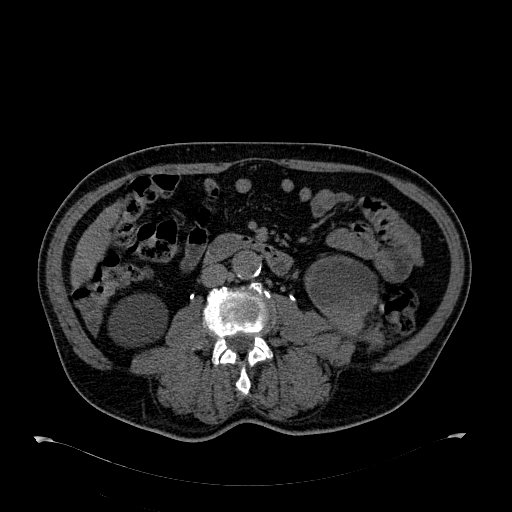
Picture 1: Delayed-phase CT, axial slice, soft-tissue window (W 450, L 110), mean of 3 thin slices.
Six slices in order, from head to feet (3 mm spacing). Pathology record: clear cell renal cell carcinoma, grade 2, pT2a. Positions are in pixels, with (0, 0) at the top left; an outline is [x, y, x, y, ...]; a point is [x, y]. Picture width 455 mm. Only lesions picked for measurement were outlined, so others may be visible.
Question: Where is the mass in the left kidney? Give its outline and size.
Answer: Outline [338, 254, 366, 266, 377, 281, 376, 315, 367, 332, 359, 337, 340, 330, 319, 310, 306, 290, 307, 269, 322, 257], 79 mm in long axis, averaging 20 HU.
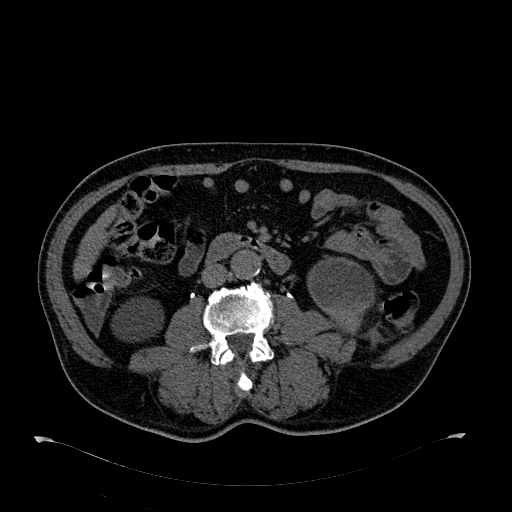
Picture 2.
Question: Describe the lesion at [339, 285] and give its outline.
Answer: Mass in the left kidney, 72 × 55 mm, about 20 HU; outline [339, 256, 364, 267, 375, 280, 374, 304, 362, 328, 355, 333, 339, 327, 319, 307, 307, 285, 309, 269, 322, 259].
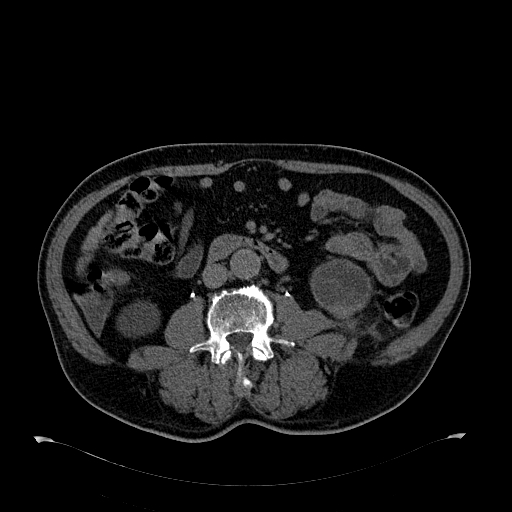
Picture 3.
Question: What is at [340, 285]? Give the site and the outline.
Answer: Mass in the left kidney, 63 mm in long axis, mean 15 HU; outline [337, 258, 353, 263, 370, 279, 370, 300, 352, 325, 337, 320, 324, 310, 311, 287, 312, 272, 324, 261].
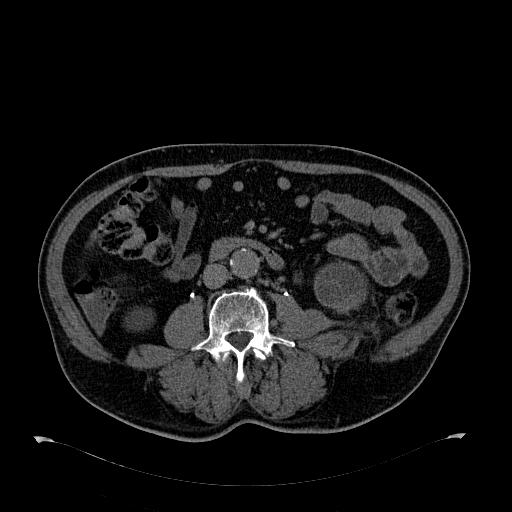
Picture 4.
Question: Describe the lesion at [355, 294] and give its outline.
Answer: Edge of the mass in the left kidney, 51 mm in long axis; outline [334, 261, 352, 265, 364, 280, 365, 296, 348, 316, 327, 309, 319, 300, 313, 283, 316, 273, 325, 264].
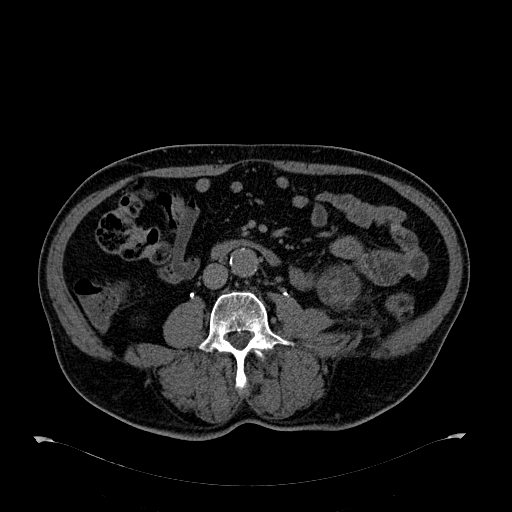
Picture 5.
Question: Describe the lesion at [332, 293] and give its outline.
Answer: Outer part of the mass in the left kidney, 40 × 37 mm; outline [347, 266, 352, 268, 356, 274, 360, 289, 358, 297, 346, 306, 333, 306, 324, 303, 317, 292, 317, 281, 319, 276, 330, 268].
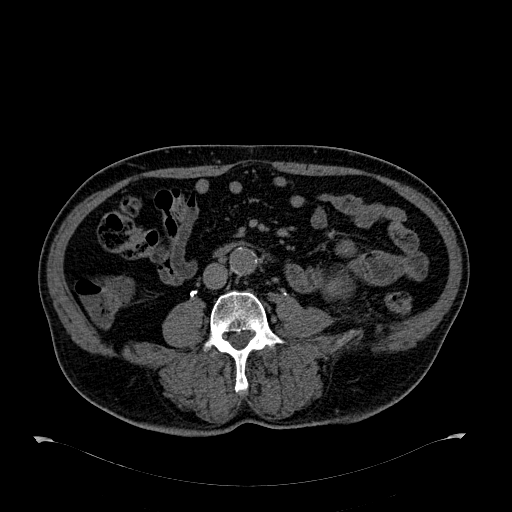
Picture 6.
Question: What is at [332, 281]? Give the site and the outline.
Answer: Edge of the mass in the left kidney, 29 mm in long axis; outline [343, 272, 350, 276, 354, 287, 354, 291, 350, 295, 344, 298, 331, 298, 324, 294, 323, 282, 329, 276].